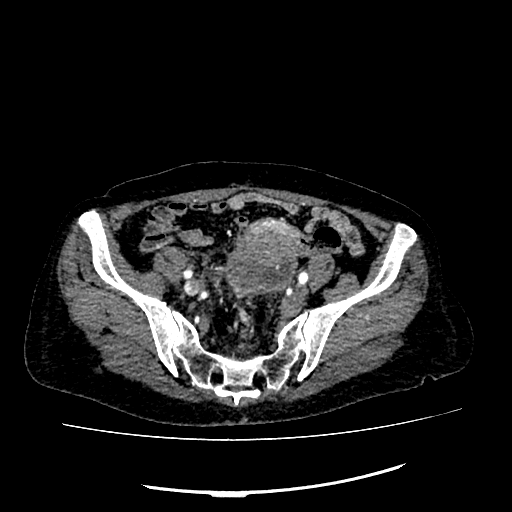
Picture 1: Contrast-enhanced CT, axial slice, soft-tissue window (W 300, L 70).
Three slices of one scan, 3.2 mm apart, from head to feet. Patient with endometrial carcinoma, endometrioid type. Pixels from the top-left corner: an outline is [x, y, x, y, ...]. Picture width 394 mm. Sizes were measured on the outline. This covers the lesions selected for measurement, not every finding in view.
[{"finding": "mass in the pelvis", "details": "58 mm in long axis", "outline": "[262, 234, 286, 239, 295, 251, 297, 263, 288, 288, 249, 297, 236, 296, 227, 281, 225, 268, 237, 241, 243, 236]"}]
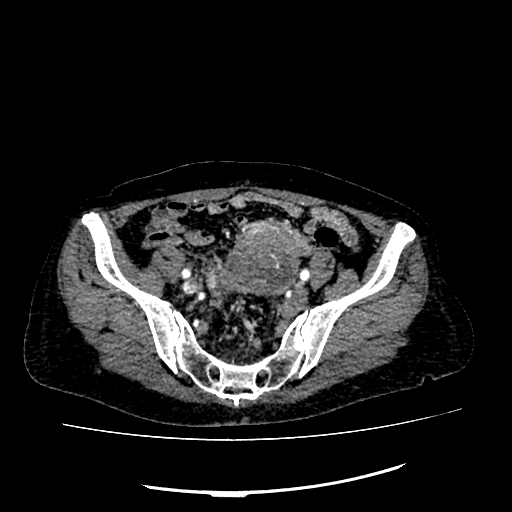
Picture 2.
[{"finding": "mass in the pelvis", "details": "63 × 52 mm", "outline": "[259, 232, 267, 232, 292, 243, 299, 266, 288, 291, 278, 296, 238, 293, 221, 284, 222, 266, 238, 241]"}]
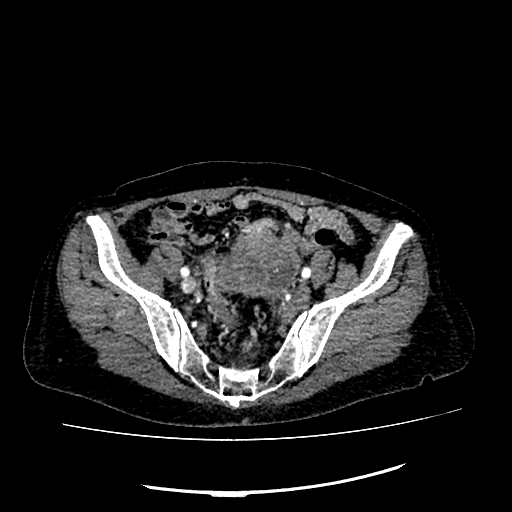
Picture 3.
[{"finding": "mass in the pelvis", "details": "68 mm in long axis", "outline": "[267, 233, 274, 238, 288, 239, 299, 254, 299, 271, 295, 282, 277, 297, 236, 293, 217, 284, 218, 271, 226, 255, 249, 236]"}]